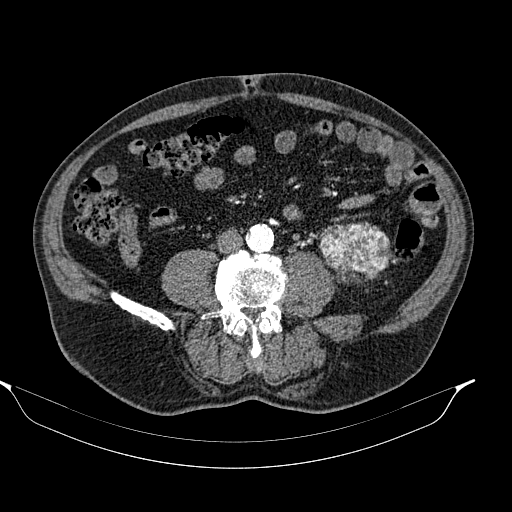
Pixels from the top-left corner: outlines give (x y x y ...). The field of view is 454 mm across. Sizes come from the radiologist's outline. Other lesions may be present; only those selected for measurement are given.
FINDINGS: A mass in the left kidney is seen (6.5 cm in long axis, mean 95 HU); outline (345 223 367 223 374 225 386 236 389 244 390 254 385 270 377 276 369 277 358 269 331 265 319 247 319 239 324 230 330 226).
IMPRESSION: Tissue diagnosis of the mass in the left kidney: renal cell carcinoma of the clear cell type.
Axial slice of an arterial-phase CT, soft-tissue window (W 400, L 40).